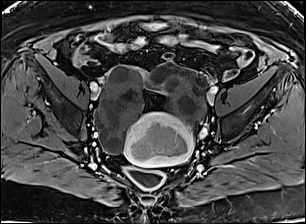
Picture 1: Axial slice of a post-contrast fat-suppressed T1-weighted MRI. 328 mm wide.
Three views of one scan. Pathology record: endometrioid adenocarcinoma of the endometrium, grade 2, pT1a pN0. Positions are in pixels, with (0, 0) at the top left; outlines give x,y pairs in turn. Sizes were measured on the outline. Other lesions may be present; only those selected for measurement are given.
FINDINGS:
1. A mass in the right ovary is seen (100 × 47 mm); outline (119,65,132,65,139,67,143,73,143,107,125,133,122,152,119,155,109,154,103,151,94,118,109,70).
2. A tumor in the uterus is seen (64 × 38 mm); outline (152,122,171,125,183,134,187,145,187,151,179,157,153,155,143,161,132,159,128,149,130,142).
3. The picture shows a lesion in the left ovary, 79 × 54 mm; outline (172,61,182,66,204,73,209,81,209,89,205,94,206,117,199,121,188,121,167,110,165,96,145,88,147,73,161,63).
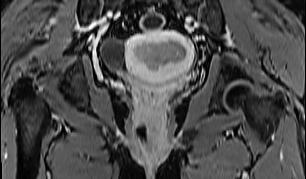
Picture 2: Post-contrast fat-suppressed T1-weighted MRI, coronal reformat. 328 mm wide.
FINDINGS:
1. The picture shows the outer part of the mass in the right ovary, 37 mm in long axis; outline (112,37,121,39,124,49,122,68,112,68,104,64,100,55,101,45,105,39).
2. Tumor in the uterus: 62 mm in long axis; outline (166,37,176,37,187,46,185,57,169,67,168,81,148,83,144,79,148,77,141,73,142,65,132,57,130,51,135,39,160,41).
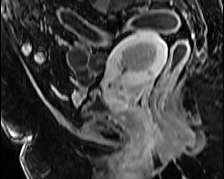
Picture 3: Sagittal reformat of a post-contrast fat-suppressed T1-weighted MRI. 240 mm wide.
FINDINGS:
1. The picture shows a lesion in the left ovary, 47 mm in long axis; outline (70,47,82,47,89,48,93,52,106,52,104,61,105,68,104,70,96,75,96,79,94,83,86,87,82,87,75,81,76,76,69,68,66,53).
2. Tumor in the uterus: 79 × 42 mm; outline (129,41,152,41,157,47,153,62,155,68,145,83,131,86,128,91,136,97,137,102,111,102,105,86,108,83,105,80,115,73,115,65,121,59,124,47).
In three dimensions the tumor in the uterus is 67 × 38 mm across and 72 mm from top to bottom, with a volume near 79 mL.